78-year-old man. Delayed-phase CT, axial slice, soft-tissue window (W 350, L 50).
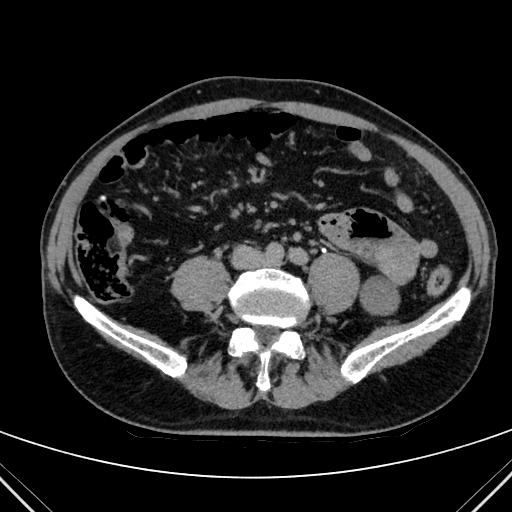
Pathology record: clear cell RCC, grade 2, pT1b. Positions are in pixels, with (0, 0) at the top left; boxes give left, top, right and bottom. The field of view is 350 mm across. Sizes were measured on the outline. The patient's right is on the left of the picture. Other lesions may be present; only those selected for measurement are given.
Selected for measurement:
- Mass in the left kidney: 30 × 26 mm; <box>360 276 399 315</box>